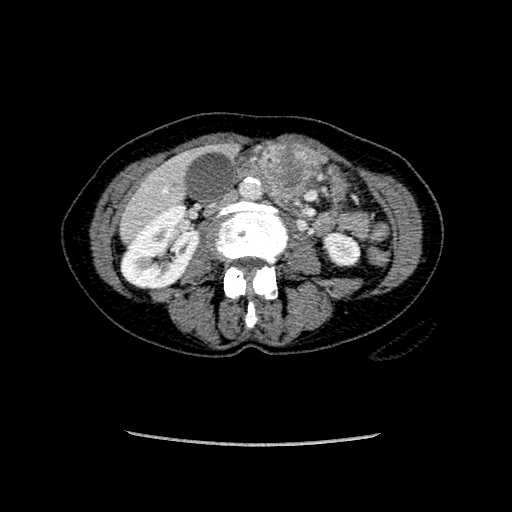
Picture 1: Contrast-enhanced CT, axial slice, soft-tissue window (W 300, L 70).
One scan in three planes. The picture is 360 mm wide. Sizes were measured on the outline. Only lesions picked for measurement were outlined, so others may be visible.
Mass in the pancreas: 44 × 38 mm, mean 85 HU.
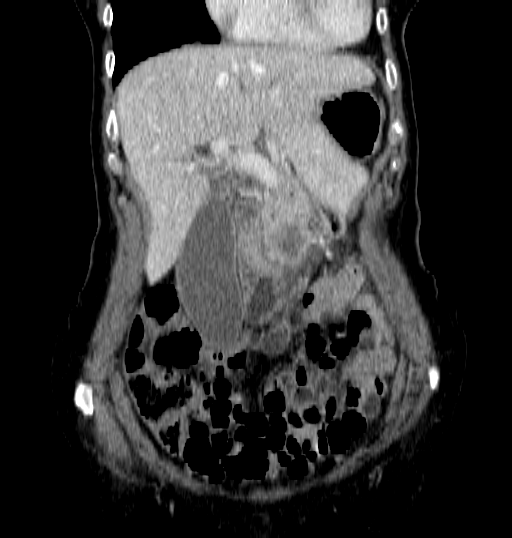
Picture 2: Contrast-enhanced CT, coronal reformat, soft-tissue window (W 300, L 70).
The picture shows a mass in the pancreas, 57 mm in long axis, averaging 90 HU.
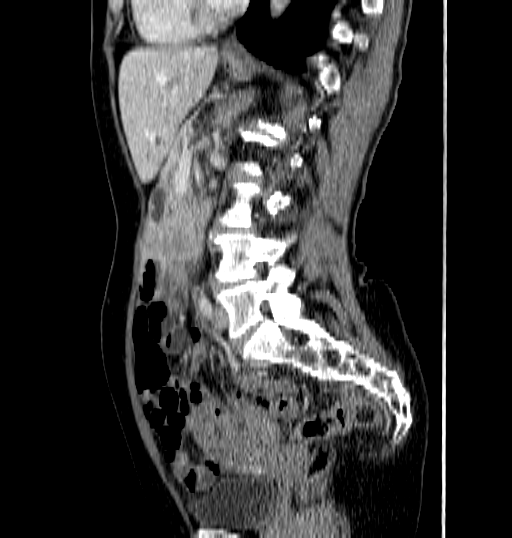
Picture 3: Sagittal reformat of a contrast-enhanced CT, soft-tissue window (W 300, L 70).
The picture shows a mass in the pancreas, 52 mm in long axis, about 100 HU.
Whole mass in the pancreas: 46 × 38 × 54 mm (long axis, short axis, height); volume about 38 mL.
Pathology of the mass in the pancreas: pancreatic ductal adenocarcinoma.